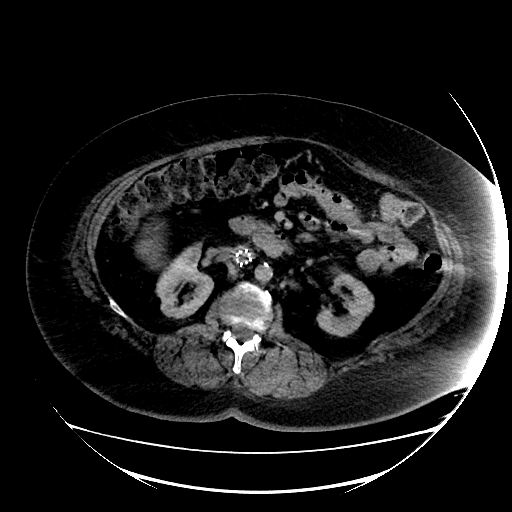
Picture 1: Contrast-enhanced CT, axial slice, soft-tissue window.
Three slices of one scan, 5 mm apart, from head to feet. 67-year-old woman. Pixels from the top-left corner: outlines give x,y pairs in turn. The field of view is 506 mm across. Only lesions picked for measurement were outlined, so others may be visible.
- Outer part of the tumor in the left kidney: 20 × 13 mm; outline (334,265,337,266,340,270,340,273,329,282,324,282,323,278,328,274,328,266)
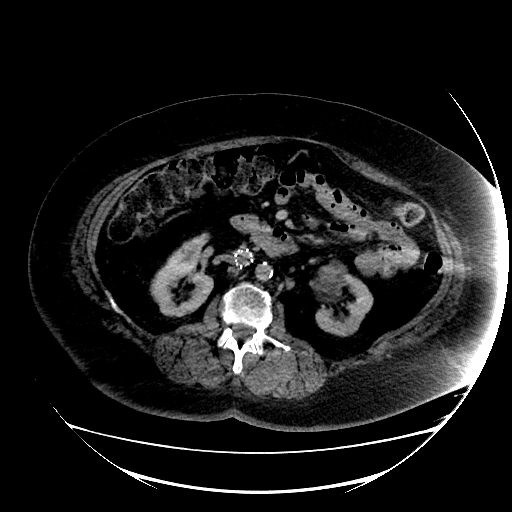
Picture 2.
- Tumor in the left kidney: 38 × 29 mm; outline (332,259,338,259,344,263,346,267,346,281,345,284,332,293,323,292,315,288,313,285,313,279,317,275,319,267)
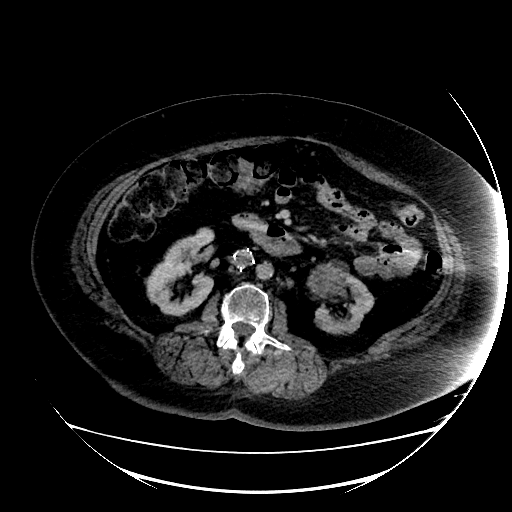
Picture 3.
- Tumor in the left kidney: 46 × 35 mm; outline (333,259,342,260,347,264,349,270,346,285,343,289,326,298,309,291,306,281,315,265)
Tissue diagnosis of the tumor in the left kidney: clear cell RCC.